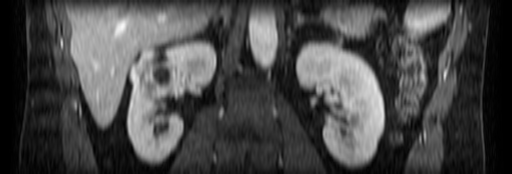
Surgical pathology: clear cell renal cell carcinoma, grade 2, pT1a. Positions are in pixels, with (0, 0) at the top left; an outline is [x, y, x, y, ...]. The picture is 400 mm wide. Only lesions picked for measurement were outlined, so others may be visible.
FINDINGS: A mass in the right kidney is seen (43 × 35 mm); outline [143, 46, 151, 46, 168, 54, 174, 62, 173, 91, 156, 99, 143, 97, 131, 73].
Post-contrast fat-suppressed T1-weighted MRI, coronal reformat.